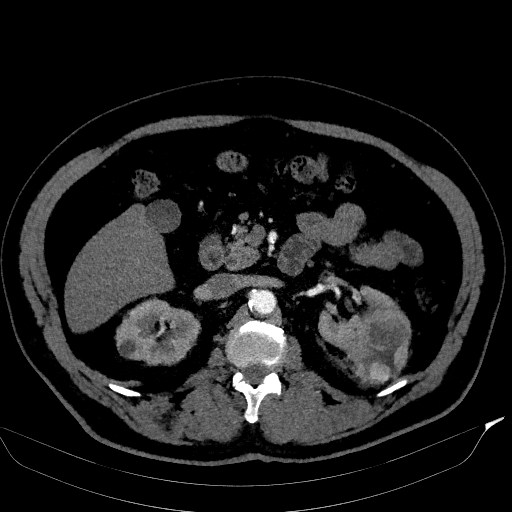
Picture 1: Contrast-enhanced CT (arterial phase), axial slice, soft-tissue window (W 300, L 70).
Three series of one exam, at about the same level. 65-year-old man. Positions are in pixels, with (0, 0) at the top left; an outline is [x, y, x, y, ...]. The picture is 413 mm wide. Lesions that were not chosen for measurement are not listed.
- Left renal mass: 78 mm in long axis, about 40 HU; outline [377, 291, 390, 297, 404, 312, 410, 327, 410, 340, 403, 368, 389, 379, 366, 386, 358, 380, 345, 351, 345, 334, 350, 318, 366, 309, 368, 295]
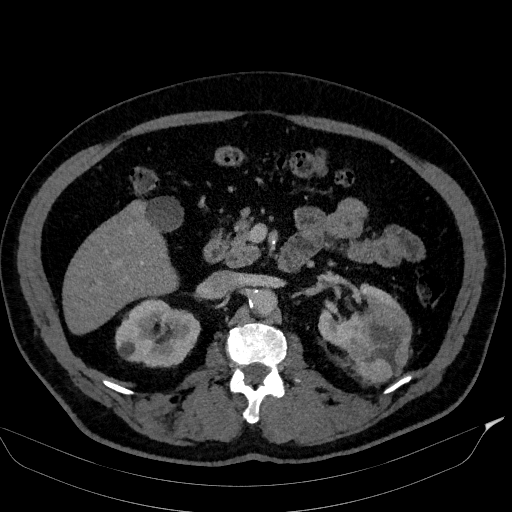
Picture 2: Axial slice of a contrast-enhanced CT (venous phase), soft-tissue window (W 400, L 90).
- Left renal mass: 74 mm in long axis, mean 55 HU; outline [381, 293, 393, 298, 406, 313, 411, 333, 407, 358, 399, 372, 382, 383, 370, 384, 363, 381, 348, 354, 346, 322, 353, 313, 363, 312, 370, 297]
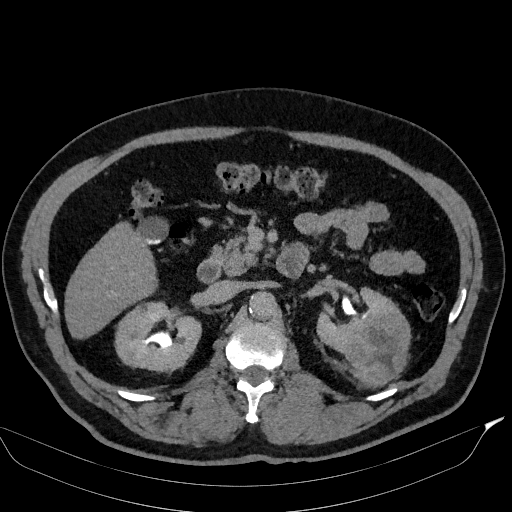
Picture 3: Delayed-phase CT, axial slice, soft-tissue window (W 350, L 50).
- Left renal mass: 73 mm in long axis, mean 45 HU; outline [384, 298, 397, 306, 409, 327, 407, 357, 403, 369, 394, 379, 380, 386, 365, 386, 353, 373, 341, 348, 341, 341, 353, 317, 362, 315, 373, 299]
The left renal mass measures 40 HU on picture 1 (arterial phase), 55 HU on picture 2 (venous phase) and 45 HU on picture 3 (delayed phase).
Tissue diagnosis of the left renal mass: renal cell carcinoma of the clear cell type.